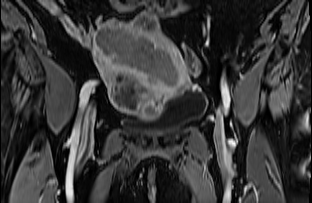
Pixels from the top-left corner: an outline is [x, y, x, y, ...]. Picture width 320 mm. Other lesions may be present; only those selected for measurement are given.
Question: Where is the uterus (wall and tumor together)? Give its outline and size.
Answer: Outline [140, 12, 156, 14, 161, 30, 175, 45, 192, 83, 198, 84, 201, 90, 186, 91, 165, 103, 159, 118, 153, 122, 144, 122, 138, 116, 116, 110, 109, 100, 104, 80, 91, 55, 93, 34, 97, 23, 130, 21], 128 mm in long axis.
Tissue diagnosis of the tumor in the uterus: endometrioid adenocarcinoma of the endometrium.
Post-contrast fat-suppressed T1-weighted MRI, coronal reformat.